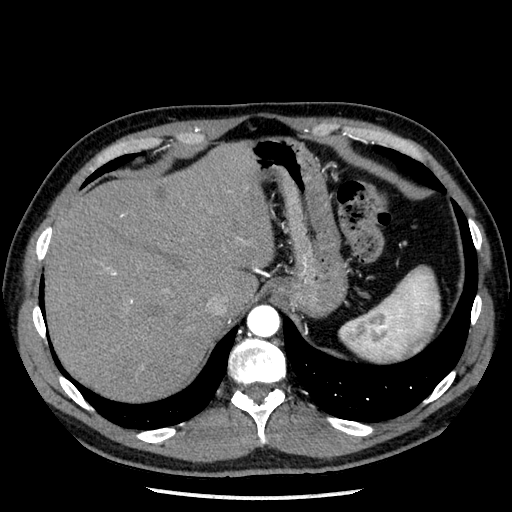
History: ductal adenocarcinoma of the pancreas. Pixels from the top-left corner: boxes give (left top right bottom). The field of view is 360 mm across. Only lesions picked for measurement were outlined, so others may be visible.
Measured lesion:
- Hepatic lesion: 12 × 12 mm, averaging 50 HU; box (153 185 169 202)
Arterial-phase CT, axial slice, soft-tissue window (W 360, L 60).